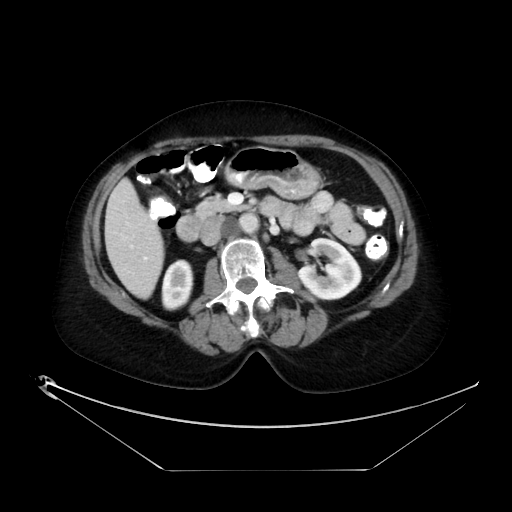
Picture 1: Contrast-enhanced CT, axial slice, soft-tissue window (W 350, L 50).
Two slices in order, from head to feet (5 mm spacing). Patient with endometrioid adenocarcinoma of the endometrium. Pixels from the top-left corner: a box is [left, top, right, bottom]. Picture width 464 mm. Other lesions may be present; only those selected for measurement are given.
Measured lesion: The picture shows a retroperitoneal lymph node, 2.1 × 2.0 cm, mean 20 HU; box [220, 216, 241, 237].
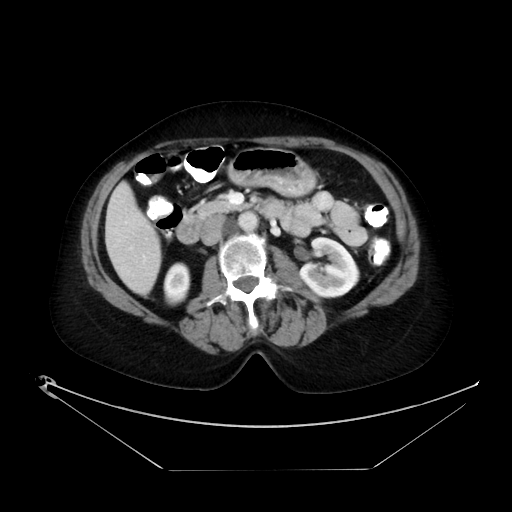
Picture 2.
The picture shows a retroperitoneal lymph node, 1.7 cm in short axis, averaging 15 HU; box [222, 216, 241, 235].